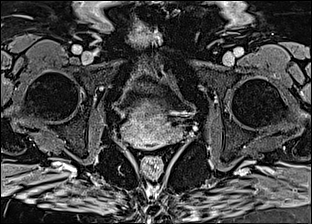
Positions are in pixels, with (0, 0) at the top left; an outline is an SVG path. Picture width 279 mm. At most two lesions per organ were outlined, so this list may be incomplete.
FINDINGS: The outer part of the uterus is seen (56 × 43 mm); outline M152 101L164 108L171 125L180 127L182 133L181 140L152 149H141L125 141L120 131L139 102Z.
Axial slice of a post-contrast fat-suppressed T1-weighted MRI.